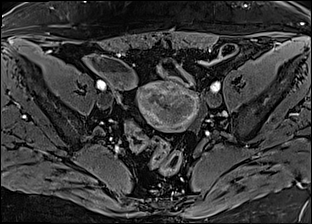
Picture 1: Post-contrast fat-suppressed T1-weighted MRI, axial slice.
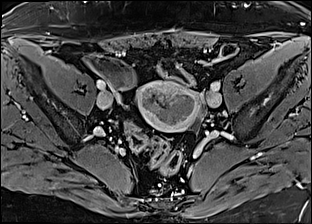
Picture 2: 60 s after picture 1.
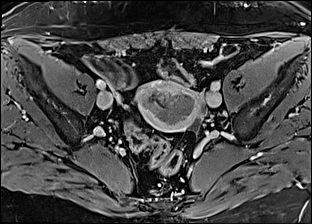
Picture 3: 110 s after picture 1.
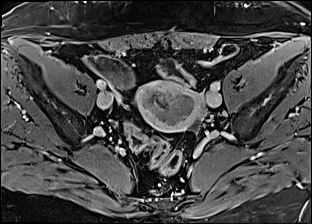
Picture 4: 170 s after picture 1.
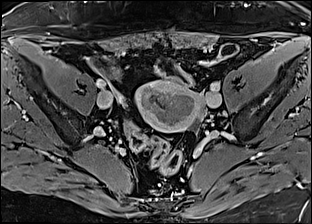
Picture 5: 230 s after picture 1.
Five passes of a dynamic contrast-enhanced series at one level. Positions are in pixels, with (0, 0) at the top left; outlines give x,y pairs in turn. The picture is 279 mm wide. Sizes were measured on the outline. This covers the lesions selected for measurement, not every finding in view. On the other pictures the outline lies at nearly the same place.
FINDINGS: The picture shows the uterus (wall and tumor together), 6.2 × 4.7 cm; outline (156,80,170,81,202,95,202,106,187,129,173,132,159,131,142,117,135,100,137,88).
Compared with picture 1, the uterus (wall and tumor together) has a signal of 1.3× on picture 2, 1.3× on picture 3, 1.2× on picture 4 and 1.2× on picture 5.
IMPRESSION: The tumor in the uterus proved to be endometrioid adenocarcinoma of the endometrium.